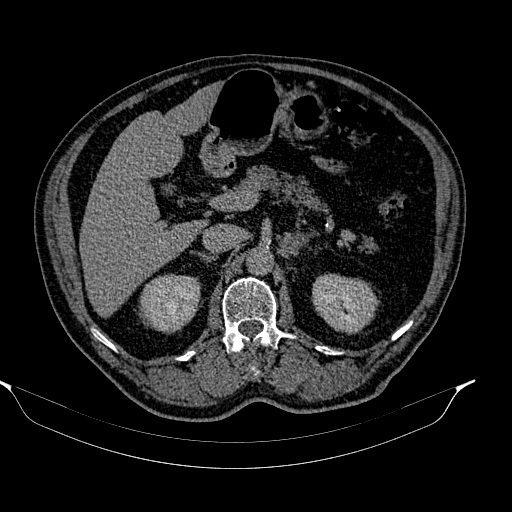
Picture 1: Axial slice of a contrast-enhanced CT, soft-tissue window (W 400, L 90).
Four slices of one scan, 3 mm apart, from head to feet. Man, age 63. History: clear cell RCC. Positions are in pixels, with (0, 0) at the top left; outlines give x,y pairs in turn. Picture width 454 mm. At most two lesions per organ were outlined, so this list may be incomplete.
- Retroperitoneal lymph node: 24 × 19 mm, mean 35 HU; outline (295,232,301,233,304,237,305,242,304,247,300,251,293,254,285,252,280,248,280,241,282,237)
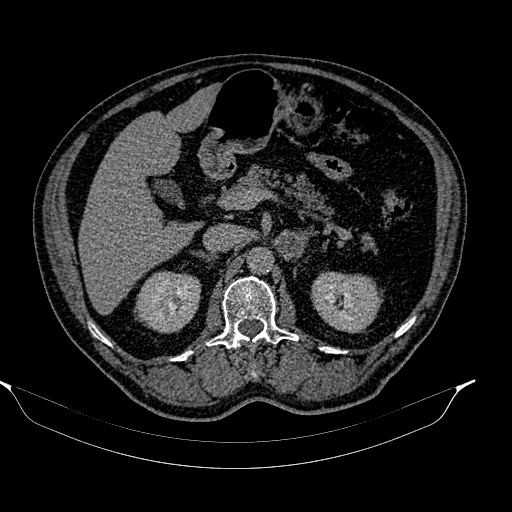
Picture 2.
- Retroperitoneal lymph node: 31 × 28 mm, about 40 HU; outline (284,229,300,229,306,236,306,248,296,258,285,258,278,255,275,250,274,239,279,231)
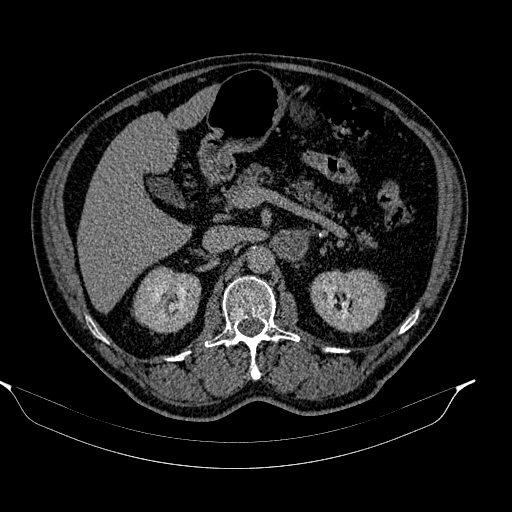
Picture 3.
- Retroperitoneal lymph node: 34 × 28 mm, averaging 40 HU; outline (285,229,297,229,302,230,305,232,308,237,308,248,304,255,295,259,285,259,279,256,273,249,272,246,272,239,273,235,278,231)
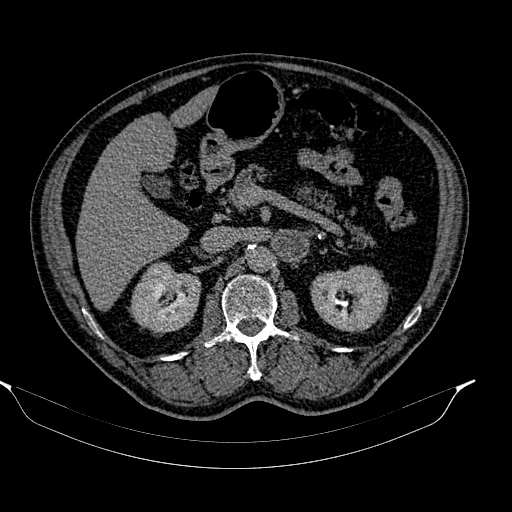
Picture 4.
- Retroperitoneal lymph node: 30 mm in short axis, about 40 HU; outline (284,229,301,230,311,238,311,246,307,256,303,259,291,262,283,261,276,257,272,249,271,241,273,235)